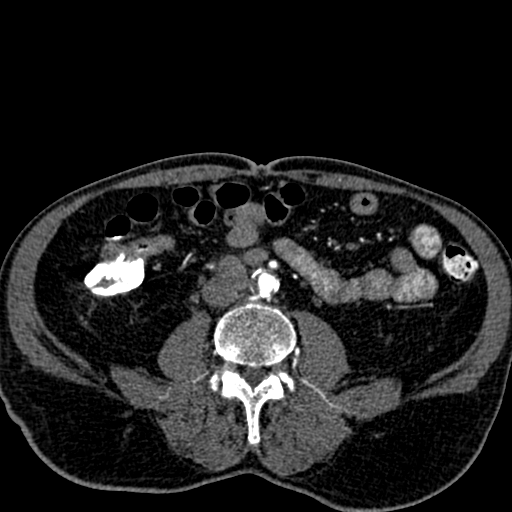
Picture 1: Contrast-enhanced CT (arterial phase), axial slice, soft-tissue window.
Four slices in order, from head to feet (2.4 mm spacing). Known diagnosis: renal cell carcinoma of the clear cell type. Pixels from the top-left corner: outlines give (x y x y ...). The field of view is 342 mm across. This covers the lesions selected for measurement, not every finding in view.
FINDINGS: Para-aortic lymph node: 17 mm in short axis; outline (231 255 235 256 239 260 246 273 247 285 244 289 240 289 236 288 232 281 221 277 217 273 216 269 217 263 222 257).
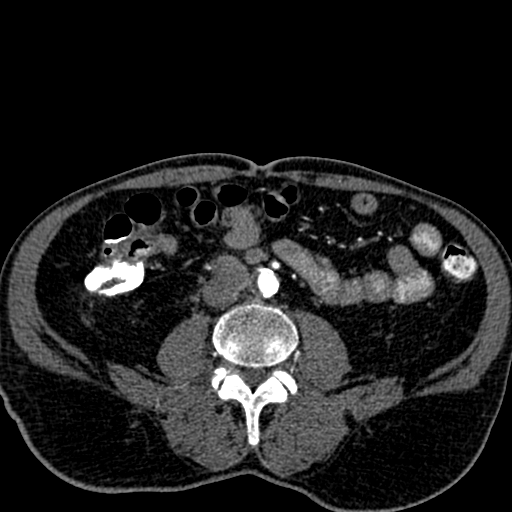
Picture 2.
FINDINGS: Para-aortic lymph node: 28 × 18 mm; outline (224 254 230 254 235 256 241 261 247 272 249 280 248 284 245 288 238 289 235 288 230 281 219 277 214 274 212 265 213 260 217 256).
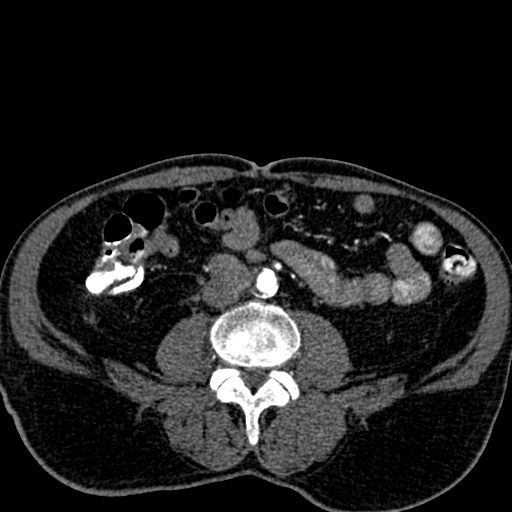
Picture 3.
FINDINGS: Para-aortic lymph node: 19 mm in short axis; outline (218 253 229 253 238 257 250 274 249 283 244 288 239 288 230 281 214 277 210 272 208 265 211 256).
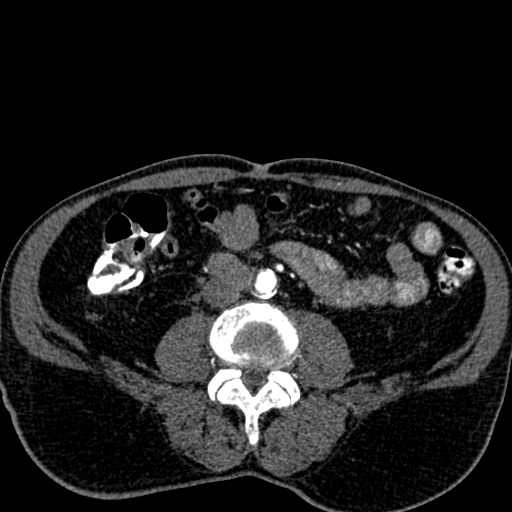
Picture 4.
FINDINGS: A para-aortic lymph node is seen (20 mm in short axis); outline (217 253 228 253 235 255 245 265 250 273 250 281 247 287 243 288 235 288 227 282 212 277 209 271 209 259 210 256).